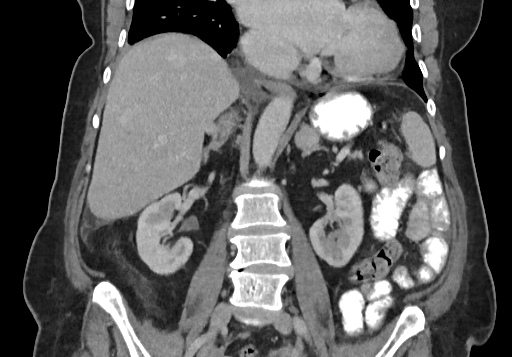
TECHNIQUE: Contrast-enhanced CT (venous phase), coronal reformat, soft-tissue window (W 400, L 50).
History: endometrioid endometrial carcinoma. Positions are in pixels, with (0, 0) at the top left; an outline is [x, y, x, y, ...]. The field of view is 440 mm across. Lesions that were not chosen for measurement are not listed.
FINDINGS: Left adrenal mass: 27 × 22 mm, mean 85 HU; outline [303, 123, 309, 124, 310, 127, 316, 129, 320, 140, 319, 148, 311, 151, 312, 152, 307, 152, 297, 148, 294, 142, 295, 134, 302, 126].